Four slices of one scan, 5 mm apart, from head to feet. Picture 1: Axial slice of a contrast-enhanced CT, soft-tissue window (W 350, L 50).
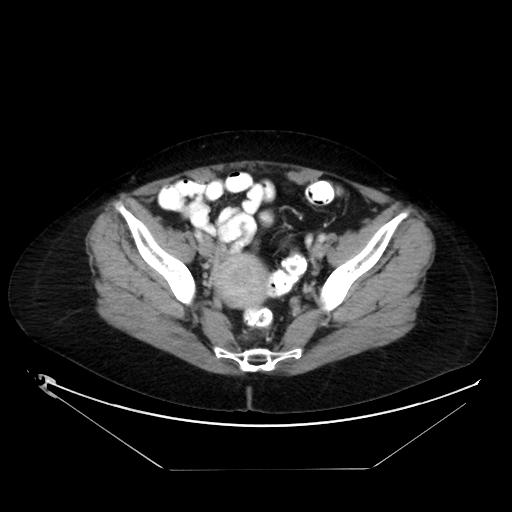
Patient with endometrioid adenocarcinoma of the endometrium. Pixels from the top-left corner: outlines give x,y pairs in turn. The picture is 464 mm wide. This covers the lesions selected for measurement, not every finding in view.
Selected for measurement: The picture shows a uterine tumor, 32 mm in long axis, about 105 HU; outline (243,259,248,259,251,262,252,268,252,285,251,289,246,291,243,291,231,288,228,286,226,282,227,277,237,262).
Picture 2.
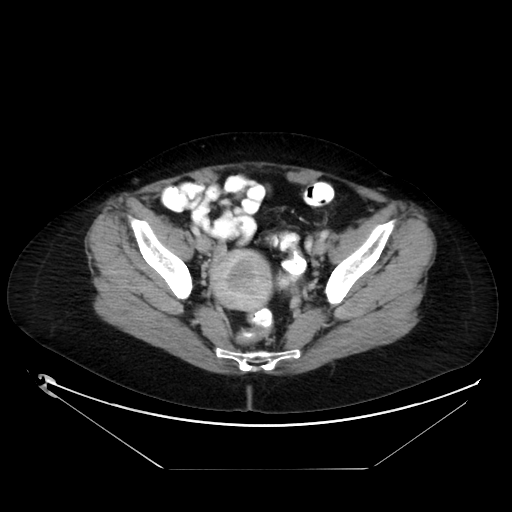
A uterine tumor is seen (40 × 31 mm, mean 90 HU); outline (244,255,251,255,254,261,258,292,254,297,230,293,224,288,223,282,226,272,234,261).
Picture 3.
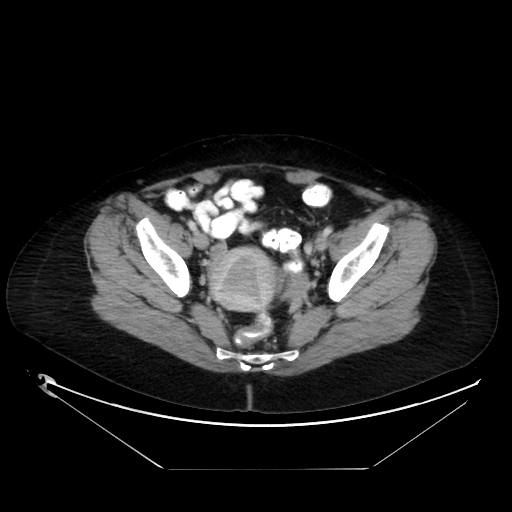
A uterine tumor is seen (49 mm in long axis, mean 90 HU); outline (248,252,254,254,256,261,261,302,257,305,237,297,221,295,218,292,219,285,233,261,238,255).
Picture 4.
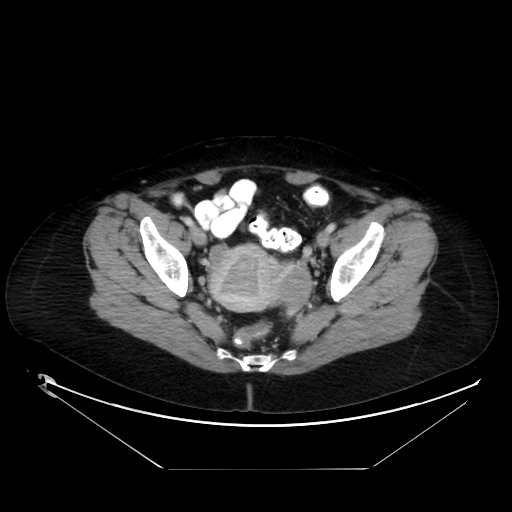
The picture shows a uterine tumor, 51 × 38 mm, averaging 90 HU; outline (244,251,252,251,258,256,260,294,258,300,253,301,219,295,219,288,228,267).